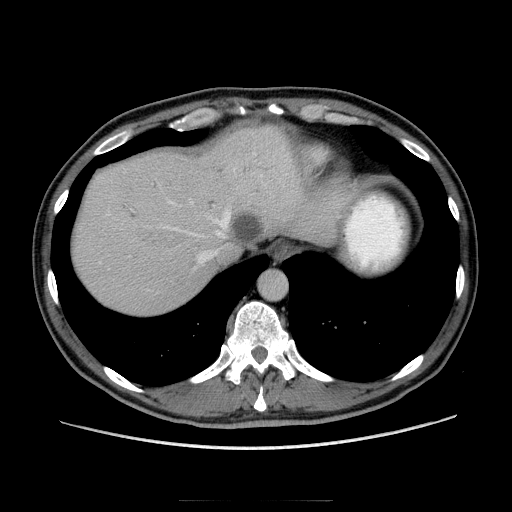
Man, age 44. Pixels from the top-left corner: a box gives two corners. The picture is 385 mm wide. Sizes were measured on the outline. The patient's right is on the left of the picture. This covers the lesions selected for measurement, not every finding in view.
[{"finding": "hepatic lesion", "details": "24 mm in long axis", "box": "x1=232 y1=212 x2=262 y2=243"}]
Contrast-enhanced CT, axial slice, soft-tissue window (W 360, L 60).